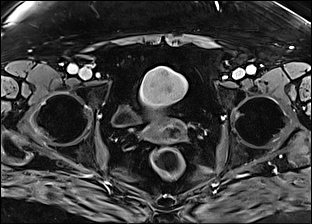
Fat-suppressed T1-weighted MRI, axial slice.
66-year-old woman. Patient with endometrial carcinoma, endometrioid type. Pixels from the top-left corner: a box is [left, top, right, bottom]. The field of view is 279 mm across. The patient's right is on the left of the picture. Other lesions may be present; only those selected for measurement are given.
[{"finding": "uterus with the tumor inside it", "details": "46 × 35 mm", "box": "[139, 66, 187, 109]"}]